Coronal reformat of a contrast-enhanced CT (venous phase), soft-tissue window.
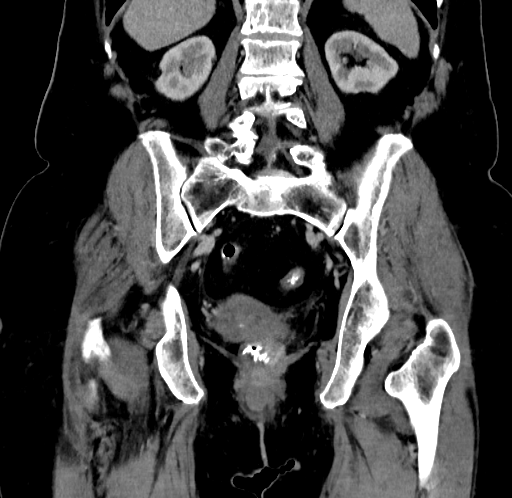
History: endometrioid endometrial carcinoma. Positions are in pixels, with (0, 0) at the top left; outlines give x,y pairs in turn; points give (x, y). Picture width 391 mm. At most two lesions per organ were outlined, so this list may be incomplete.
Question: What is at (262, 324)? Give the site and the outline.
Answer: Tumor-bearing uterus, 61 × 37 mm; outline (231,294,253,296,260,303,269,305,272,311,287,316,287,320,284,321,290,331,286,336,273,340,231,342,211,327,211,323,218,303).